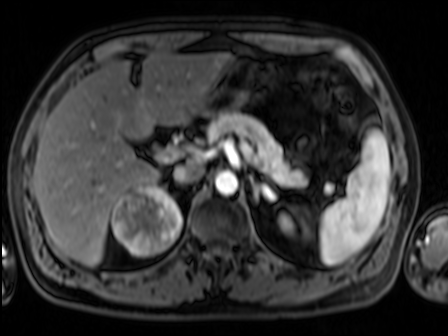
Picture 1: Post-contrast fat-suppressed T1-weighted MRI, axial slice.
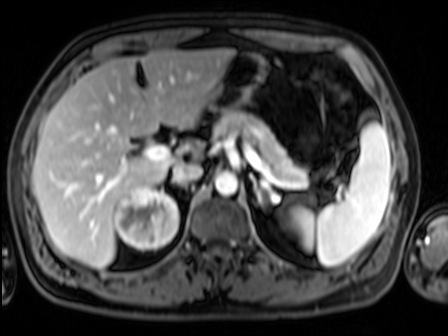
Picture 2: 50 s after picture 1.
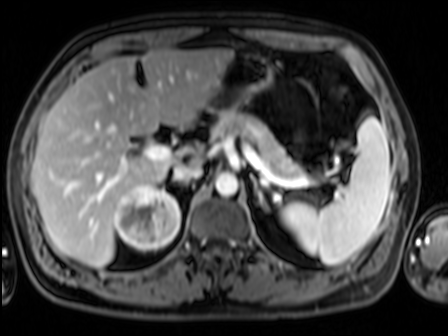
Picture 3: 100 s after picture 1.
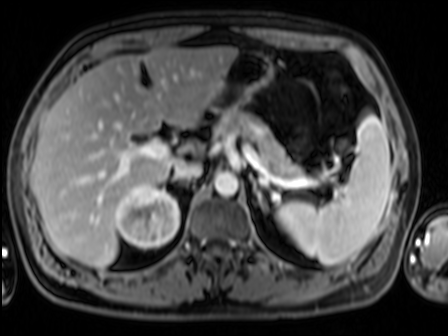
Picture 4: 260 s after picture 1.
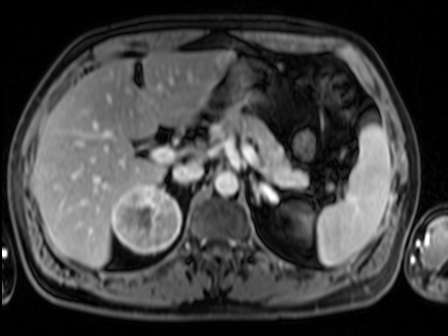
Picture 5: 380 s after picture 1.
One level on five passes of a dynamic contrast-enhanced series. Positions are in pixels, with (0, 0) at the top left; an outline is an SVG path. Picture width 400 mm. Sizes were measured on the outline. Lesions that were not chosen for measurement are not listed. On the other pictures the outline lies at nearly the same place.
FINDINGS: Mass in the right kidney: 6.4 × 6.1 cm; outline M145 185L156 187L171 196L182 220L177 236L170 244L147 253L137 252L124 245L116 235L111 219L116 200L129 190Z.
Compared with picture 1, the mass in the right kidney has a signal of 1.4× on picture 2, 1.4× on picture 3, 1.4× on picture 4 and 1.3× on picture 5.
IMPRESSION: Pathology of the mass in the right kidney: renal cell carcinoma of the clear cell type.